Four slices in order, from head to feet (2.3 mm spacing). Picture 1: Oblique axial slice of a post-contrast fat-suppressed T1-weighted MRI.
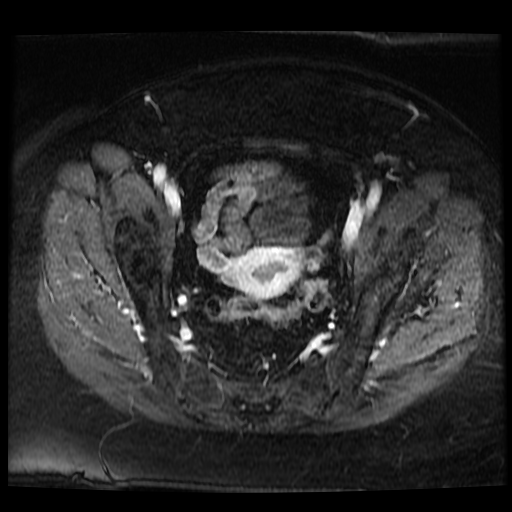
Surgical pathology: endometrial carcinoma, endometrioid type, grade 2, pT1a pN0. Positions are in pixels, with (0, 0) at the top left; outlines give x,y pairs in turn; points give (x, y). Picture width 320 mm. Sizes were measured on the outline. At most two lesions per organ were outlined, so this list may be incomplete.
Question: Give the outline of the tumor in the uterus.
Answer: Outline (273,261,279,261,287,263,288,267,286,272,275,273,271,282,269,282,267,280,264,281,263,285,260,285,252,276,252,271,256,267,260,265,265,265), 24 × 12 mm.
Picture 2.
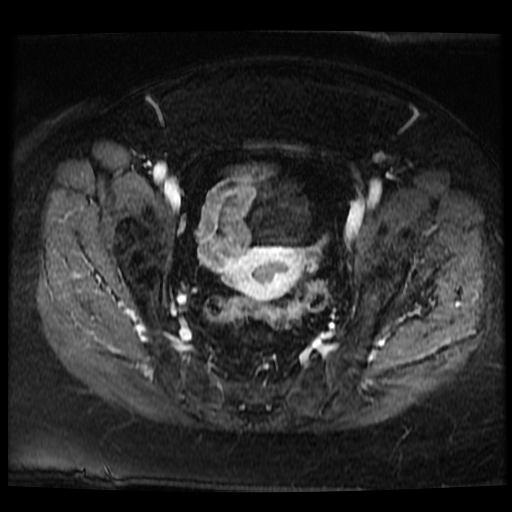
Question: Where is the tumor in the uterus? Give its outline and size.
Answer: Outline (272,260,285,262,288,267,288,270,284,273,275,273,273,278,270,283,268,281,265,281,262,285,258,283,251,276,252,270,257,266,264,262), 24 × 14 mm.
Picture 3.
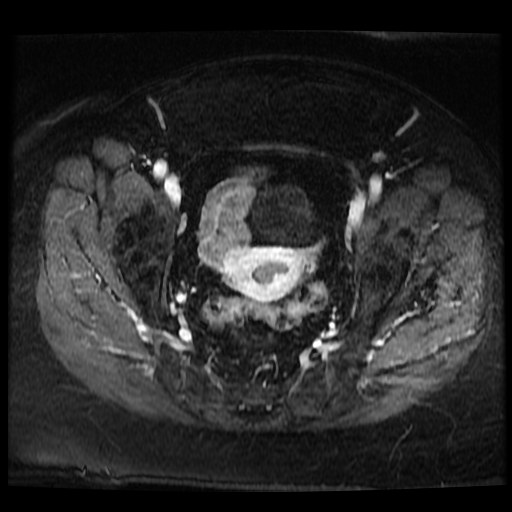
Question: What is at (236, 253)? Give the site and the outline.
Answer: Outlined region in the uterus, 20 mm in long axis; outline (245,246,251,247,252,255,244,265,236,269,228,269,225,267,224,258,229,250,232,248,241,248).
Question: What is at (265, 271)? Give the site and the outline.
Answer: Tumor in the uterus, 24 × 13 mm; outline (280,261,286,262,288,267,288,271,285,275,274,274,271,283,261,285,257,284,251,276,251,272,254,267,265,262).
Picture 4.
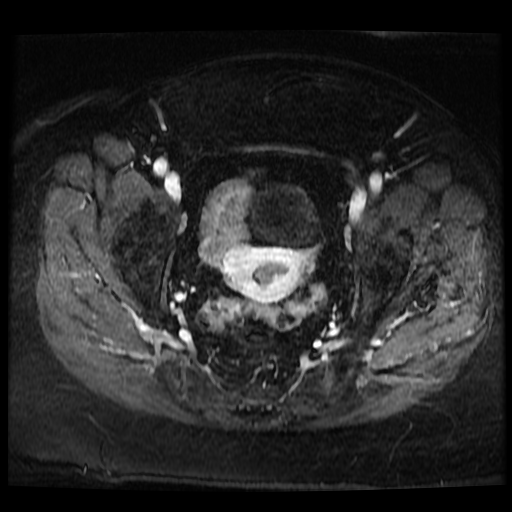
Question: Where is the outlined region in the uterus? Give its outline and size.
Answer: Outline (247,244,252,252,251,263,235,271,228,270,225,267,224,259,228,250,235,245), 20 mm in long axis.
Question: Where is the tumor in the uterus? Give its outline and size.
Answer: Outline (265,262,280,262,288,266,287,274,274,274,272,283,264,287,259,287,252,278,253,270), 24 × 14 mm.